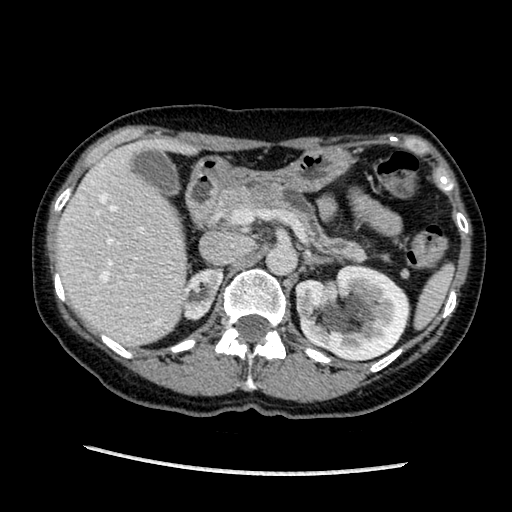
Picture 1: Venous-phase CT, axial slice, soft-tissue window (W 350, L 50).
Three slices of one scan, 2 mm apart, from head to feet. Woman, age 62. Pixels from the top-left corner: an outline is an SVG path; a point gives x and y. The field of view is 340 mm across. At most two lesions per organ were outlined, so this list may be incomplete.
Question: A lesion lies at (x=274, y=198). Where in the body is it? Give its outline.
Answer: Tumor in the body of the pancreas, 26 × 17 mm, about 80 HU; outline M275 185L278 192L281 204L280 206L277 207H256L250 203L247 193L248 186Z.
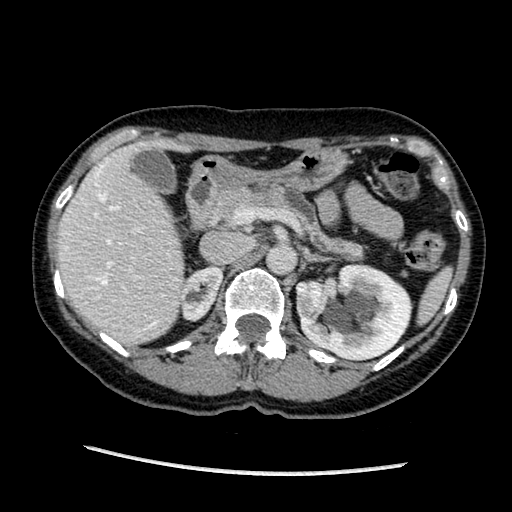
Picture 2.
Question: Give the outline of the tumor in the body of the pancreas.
Answer: Outline M277 185H280L283 188L284 203L281 206L257 204L252 201V194L258 190L273 189Z, 23 mm in long axis, mean 85 HU.
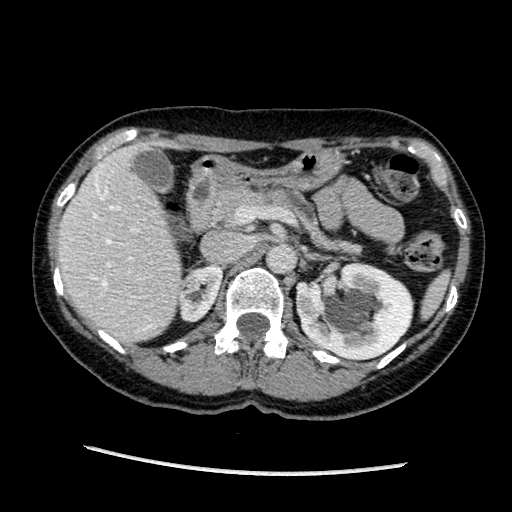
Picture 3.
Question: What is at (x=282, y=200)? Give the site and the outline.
Answer: Edge of the tumor in the body of the pancreas, 15 × 11 mm; outline M281 189L286 199V206L272 203L269 200V192Z.
Pathology of the tumor in the body of the pancreas: pancreatic ductal adenocarcinoma.